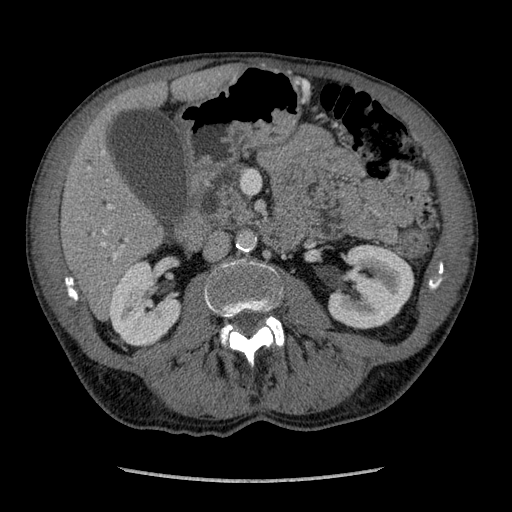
Picture 1: Contrast-enhanced CT (venous phase), axial slice, soft-tissue window (W 450, L 110).
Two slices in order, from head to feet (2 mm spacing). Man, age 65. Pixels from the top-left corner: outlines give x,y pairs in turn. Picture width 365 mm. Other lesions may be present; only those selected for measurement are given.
FINDINGS: A tumor in the head of the pancreas is seen (34 mm in long axis, averaging 80 HU); outline (229,190,236,192,254,214,249,221,232,227,219,227,209,224,207,219,219,207,222,194).
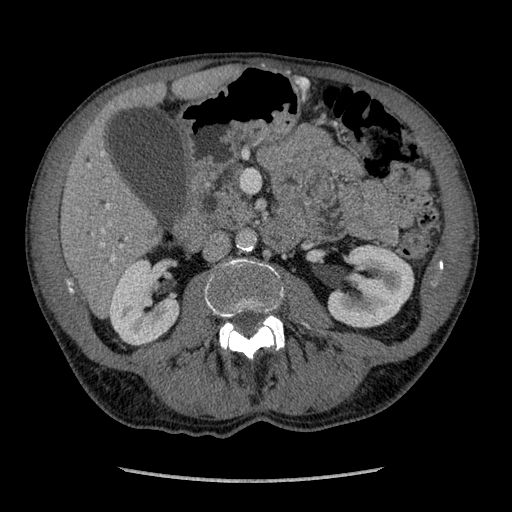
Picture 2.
FINDINGS: Tumor in the head of the pancreas: 32 × 29 mm, mean 85 HU; outline (226,189,235,192,249,204,253,211,253,216,250,221,233,228,213,225,209,218,210,214,217,207,219,194).
IMPRESSION: Pathology of the tumor in the head of the pancreas: ductal adenocarcinoma of the pancreas.